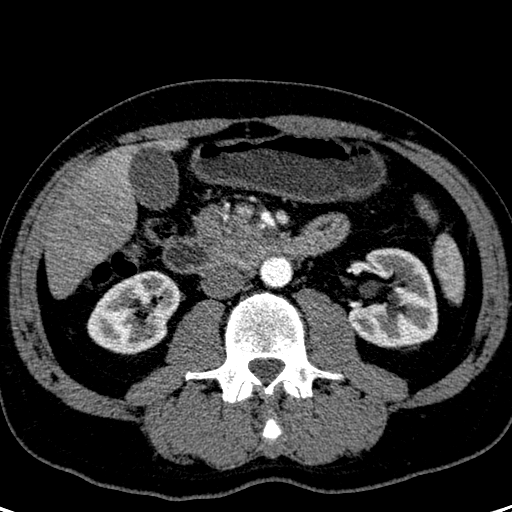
Picture 1: Contrast-enhanced CT (arterial phase), axial slice, soft-tissue window (W 300, L 70), mean of 5 thin slices. 322 mm wide.
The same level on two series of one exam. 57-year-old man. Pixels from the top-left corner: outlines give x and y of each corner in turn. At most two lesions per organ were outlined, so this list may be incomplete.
The picture shows a mass in the head of the pancreas, 5.4 × 3.2 cm, mean 60 HU; <outline>212 203 230 207 268 229 275 241 275 252 250 267 224 262 199 229 200 212</outline>.
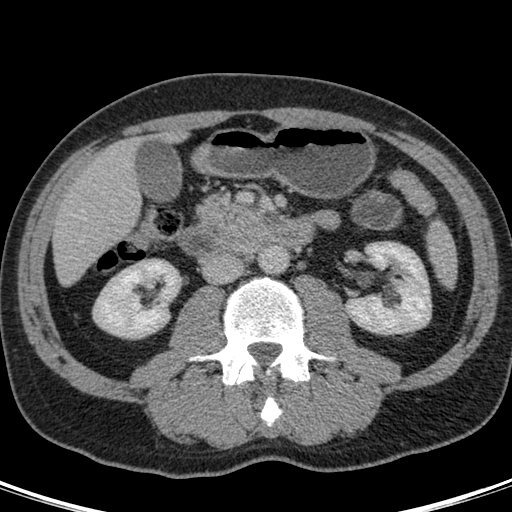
Picture 2: Venous-phase CT, axial slice, soft-tissue window (W 400, L 40), mean of 5 thin slices. 335 mm wide.
A mass in the head of the pancreas is seen (5.1 cm in long axis, mean 65 HU); <outline>220 194 261 214 267 227 263 246 244 255 221 248 198 216 197 206 200 199</outline>.
The mass in the head of the pancreas measures 60 HU on picture 1 (arterial phase) and 65 HU on picture 2 (venous phase).
Pathology of the mass in the head of the pancreas: pancreatic ductal adenocarcinoma.